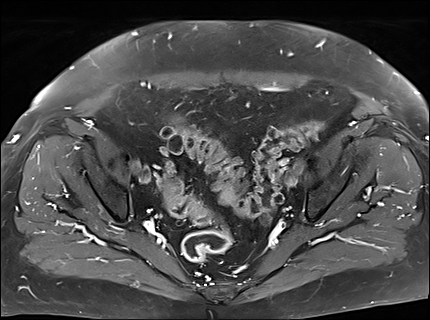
Picture 1: Post-contrast fat-suppressed T1-weighted MRI, axial slice.
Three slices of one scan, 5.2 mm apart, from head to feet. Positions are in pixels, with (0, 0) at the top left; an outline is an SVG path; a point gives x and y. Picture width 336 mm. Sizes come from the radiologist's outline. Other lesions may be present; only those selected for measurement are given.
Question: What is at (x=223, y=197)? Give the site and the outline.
Answer: Edge of the tumor in the uterus, 1.4 × 1.2 cm; outline M227 190L232 192L234 199L232 204L224 205L218 202L221 191Z.
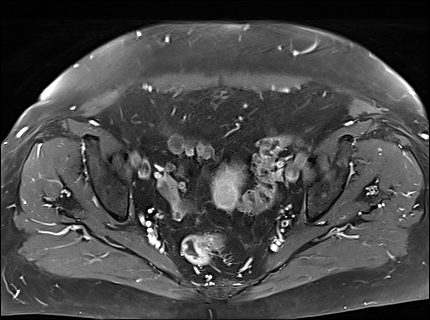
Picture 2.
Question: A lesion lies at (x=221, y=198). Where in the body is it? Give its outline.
Answer: Tumor in the uterus, 2.3 cm in long axis; outline M223 181H228L233 183L237 193V199L234 206L229 209H224L216 206L213 199L214 187L216 184Z.
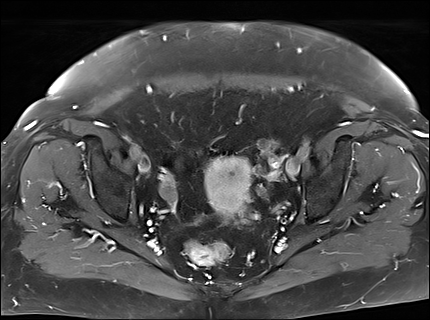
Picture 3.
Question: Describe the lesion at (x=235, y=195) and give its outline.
Answer: Tumor in the uterus, 3.4 × 2.2 cm; outline M232 167L237 171L241 200L238 206L233 208H220L213 204L212 197L223 178L225 169Z.
Tissue diagnosis of the tumor in the uterus: endometrial carcinoma, endometrioid type.